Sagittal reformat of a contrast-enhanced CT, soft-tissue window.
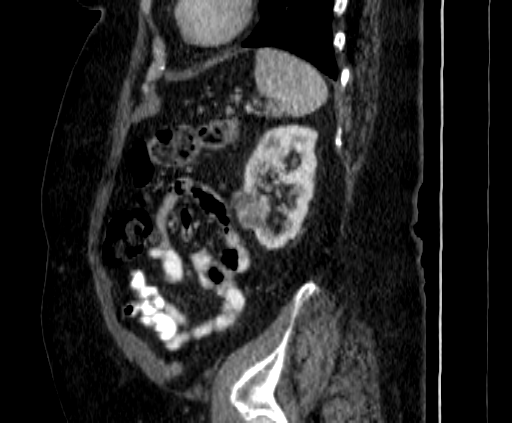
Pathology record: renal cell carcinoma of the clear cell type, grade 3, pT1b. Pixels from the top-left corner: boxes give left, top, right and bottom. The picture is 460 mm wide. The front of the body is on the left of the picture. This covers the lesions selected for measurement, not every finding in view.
A tumor in the left kidney is seen (43 × 27 mm); <box>230 189 266 230</box>.